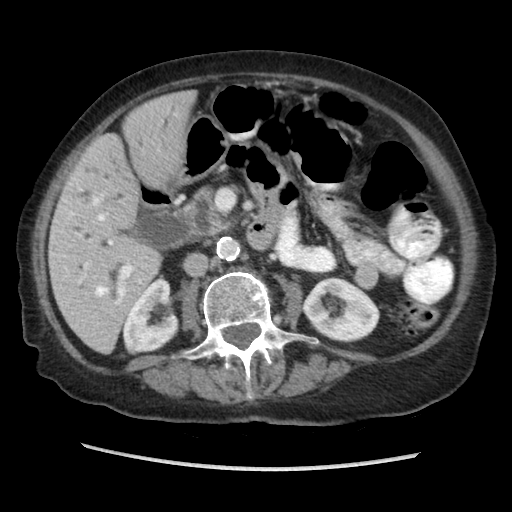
Picture 1: Axial slice of a contrast-enhanced CT, soft-tissue window (W 400, L 50).
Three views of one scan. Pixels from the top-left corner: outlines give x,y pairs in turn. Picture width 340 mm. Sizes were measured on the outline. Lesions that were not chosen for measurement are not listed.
FINDINGS: A pancreatic head mass is seen (15 × 10 mm, mean 15 HU); outline (197,211,202,211,209,218,209,228,205,232,199,231,195,224,195,216).
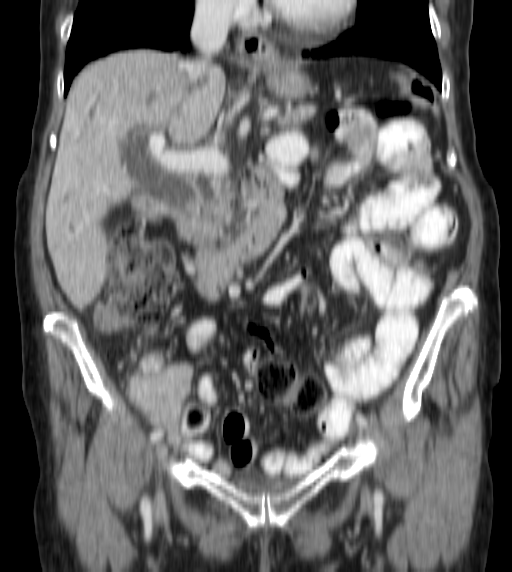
Picture 2: Contrast-enhanced CT, coronal reformat, soft-tissue window (W 400, L 50).
FINDINGS: Pancreatic head mass: 34 × 12 mm, averaging 35 HU; outline (198,173,205,174,217,193,213,197,217,204,216,217,212,221,201,220,204,201,201,198,201,189,195,181).
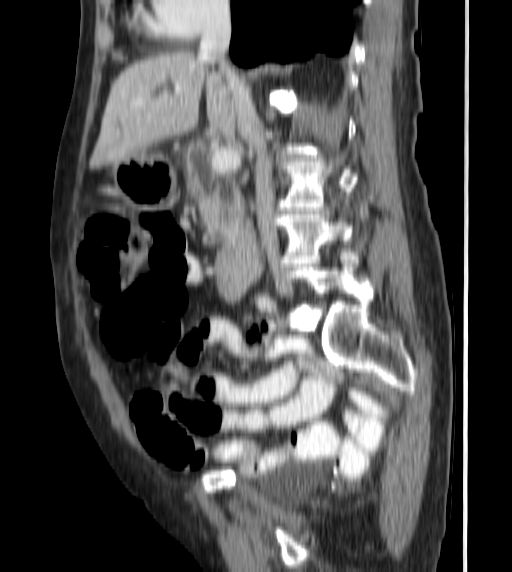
Picture 3: Contrast-enhanced CT, sagittal reformat, soft-tissue window (W 400, L 50).
FINDINGS:
1. A pancreatic head mass is seen (33 × 11 mm, about 25 HU); outline (219,173,223,174,235,185,232,189,234,194,232,202,226,211,228,217,232,219,230,221,220,221,216,217,221,206,221,201,218,195,218,185,214,182,217,179,217,174).
2. A retroperitoneal lymph node is seen (9 mm in short axis, about 95 HU); outline (234,139,241,140,244,151,239,157,228,145).
In three dimensions the pancreatic head mass is 15 × 10 mm across and 32 mm from top to bottom, with a volume near 2.5 mL.
IMPRESSION: The pancreatic head mass proved to be ductal adenocarcinoma of the pancreas.